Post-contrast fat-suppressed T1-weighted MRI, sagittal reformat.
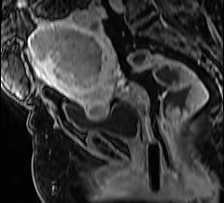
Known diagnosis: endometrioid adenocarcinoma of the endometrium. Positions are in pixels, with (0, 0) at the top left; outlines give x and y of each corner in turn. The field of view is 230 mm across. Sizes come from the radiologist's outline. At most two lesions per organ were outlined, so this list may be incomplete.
FINDINGS: Tumor-bearing uterus: 14.6 × 9.0 cm; <outline>74 8 99 14 126 78 126 81 118 82 117 88 130 90 127 84 134 82 144 88 149 98 149 110 136 110 129 105 116 102 119 99 113 97 108 116 99 122 92 122 78 103 34 75 29 60 30 33 38 23 65 20</outline>.